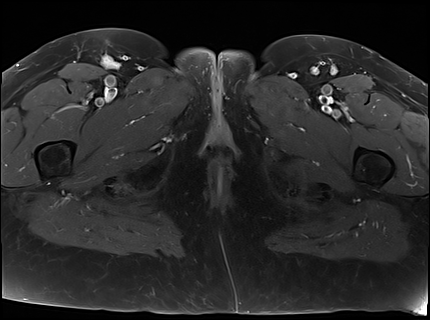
Picture 1: Post-contrast fat-suppressed T1-weighted MRI, axial slice.
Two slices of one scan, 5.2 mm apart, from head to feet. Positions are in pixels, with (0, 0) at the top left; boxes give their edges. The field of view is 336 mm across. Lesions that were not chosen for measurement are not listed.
The picture shows a right inguinal lymph node, 1.7 × 1.1 cm; box (left=100, top=54, right=121, bottom=68).
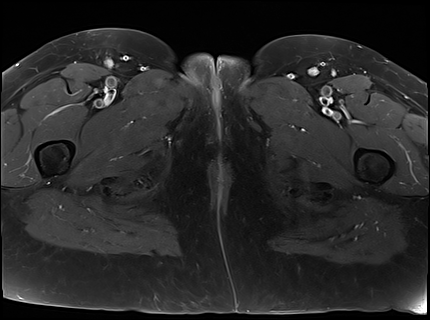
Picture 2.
A right inguinal lymph node is seen (0.8 cm in short axis); box (left=103, top=58, right=113, bottom=68).